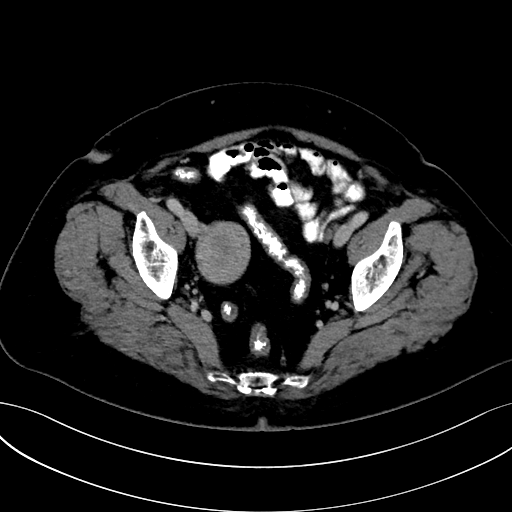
Contrast-enhanced CT (venous phase), axial slice, soft-tissue window (W 300, L 70), mean of 3 thin slices.
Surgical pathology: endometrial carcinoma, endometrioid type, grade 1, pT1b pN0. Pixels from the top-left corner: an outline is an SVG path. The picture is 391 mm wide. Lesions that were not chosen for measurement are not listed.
- Uterus with the tumor inside it: 50 mm in long axis, about 70 HU; outline M218 220L240 224L249 241L245 268L240 277L227 284L212 282L204 277L195 256L200 231Z